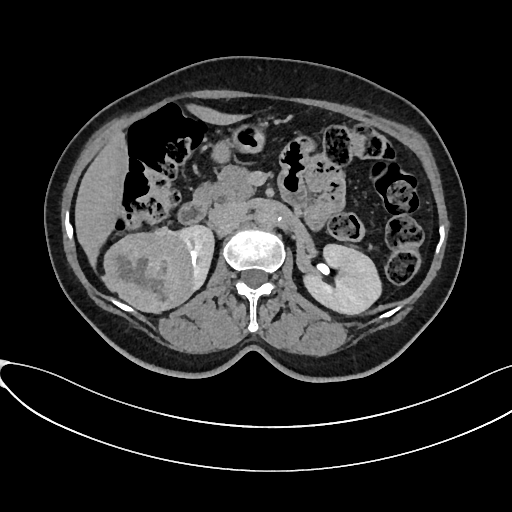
Picture 1: Contrast-enhanced CT (delayed phase), axial slice, soft-tissue window (W 400, L 50).
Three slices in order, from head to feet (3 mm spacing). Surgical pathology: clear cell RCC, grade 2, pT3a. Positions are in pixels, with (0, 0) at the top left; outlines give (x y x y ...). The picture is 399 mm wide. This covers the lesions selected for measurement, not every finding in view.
- Tumor in the right kidney: 74 mm in long axis, mean 80 HU; outline (144 232 177 234 188 250 193 268 193 288 189 297 168 309 147 311 120 297 107 279 105 257 109 248 122 237)
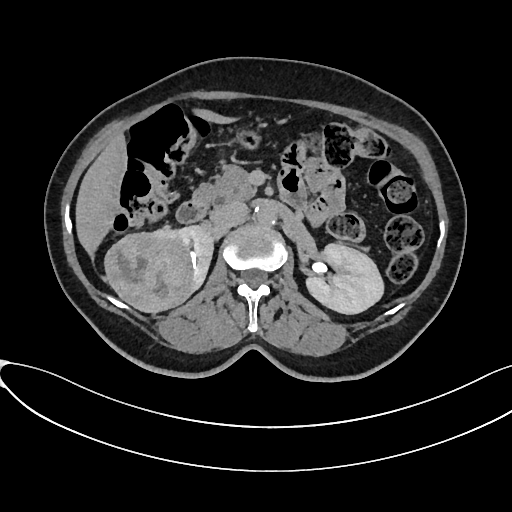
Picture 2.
- Tumor in the right kidney: 73 × 61 mm, mean 85 HU; outline (137 233 180 238 188 249 194 274 193 288 187 299 174 306 156 311 139 309 123 299 112 285 105 266 107 251 123 237)
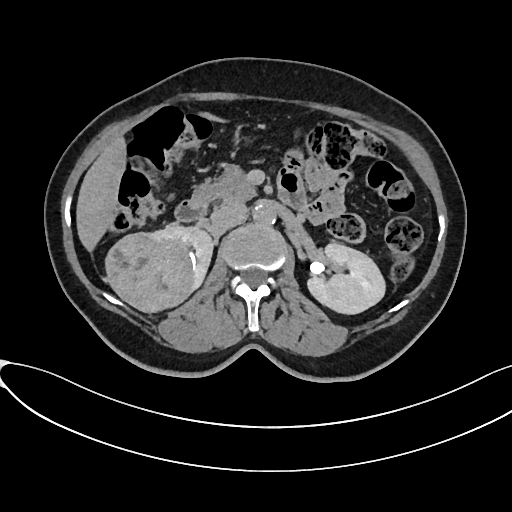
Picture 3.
- Tumor in the right kidney: 72 × 60 mm, averaging 90 HU; outline (139 232 146 232 159 240 180 241 189 254 193 276 191 293 181 303 171 307 149 311 135 307 113 288 108 277 106 260 112 246)